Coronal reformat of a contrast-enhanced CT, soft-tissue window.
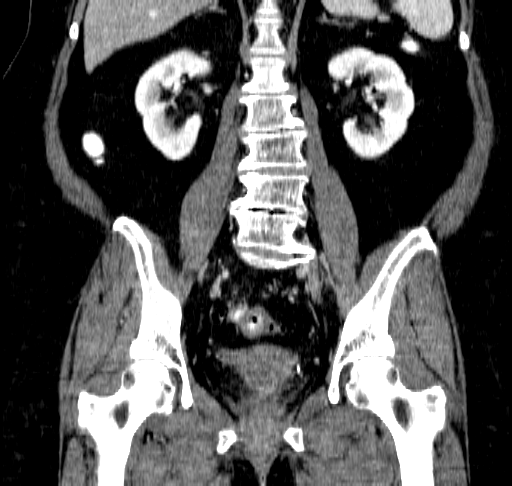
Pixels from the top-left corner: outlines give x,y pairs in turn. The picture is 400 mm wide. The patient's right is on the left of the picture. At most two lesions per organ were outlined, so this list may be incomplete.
[{"finding": "region outlined for the mass in the uterus", "outline": "(253,345,271,345,287,352,295,363,286,365,289,373,280,386,260,389,242,374,242,365,231,353)"}]
Tissue diagnosis of the mass in the uterus: endometrial carcinoma, endometrioid type.